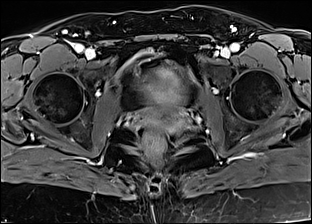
Post-contrast fat-suppressed T1-weighted MRI, axial slice.
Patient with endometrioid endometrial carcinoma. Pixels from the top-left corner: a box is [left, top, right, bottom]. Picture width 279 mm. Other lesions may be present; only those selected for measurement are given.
- Edge of the uterus: 3.5 cm in long axis; box [148, 68, 182, 104]